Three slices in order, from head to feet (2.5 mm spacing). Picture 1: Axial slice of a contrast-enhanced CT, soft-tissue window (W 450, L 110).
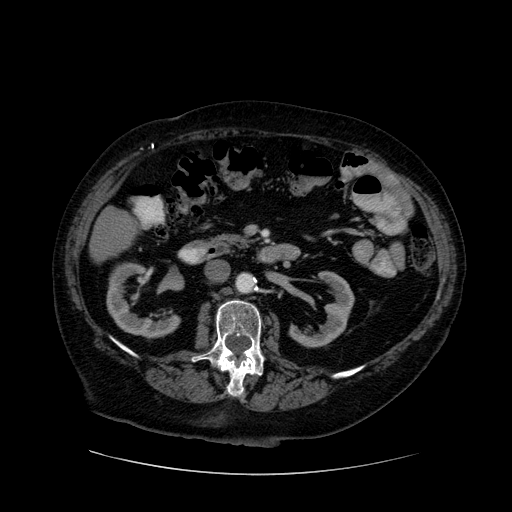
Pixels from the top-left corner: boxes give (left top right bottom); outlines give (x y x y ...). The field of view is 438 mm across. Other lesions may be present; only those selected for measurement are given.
FINDINGS: The edge of the right renal mass is seen (2.4 × 1.4 cm); outline (122 263 130 263 136 265 136 270 133 274 120 282 113 281 112 273 117 265).
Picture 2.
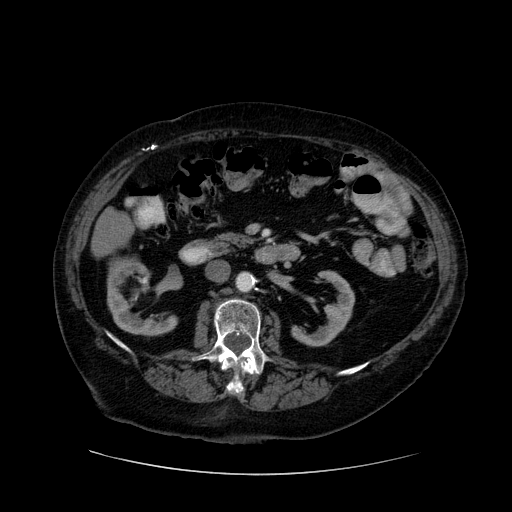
FINDINGS:
1. The picture shows the outer part of the right renal mass (part 1 of 3), 3.1 cm in long axis; outline (134 255 137 256 138 262 134 270 121 283 115 284 110 271 110 261 116 257).
2. Outer part of the right renal mass (part 2 of 3): 0.9 × 0.7 cm; box (131 288 138 296).
3. The outer part of the right renal mass (part 3 of 3) is seen (1.0 × 0.7 cm); box (141 282 149 292).
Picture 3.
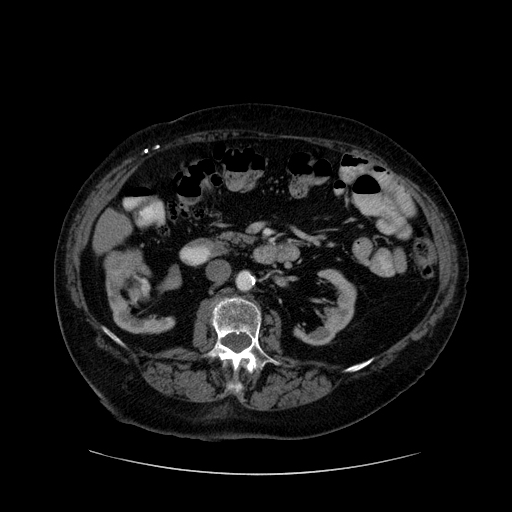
FINDINGS:
1. A right renal mass (part 1 of 2) is seen (4.0 × 2.9 cm, about 90 HU); outline (129 248 140 249 142 261 139 268 128 277 121 287 112 286 104 265 105 256 112 251 123 251).
2. Right renal mass (part 2 of 2): 2.2 × 1.6 cm; outline (142 281 148 281 150 286 148 297 146 298 140 298 135 302 131 301 128 295 128 289).
IMPRESSION: The right renal mass proved to be renal cell carcinoma of the clear cell type.